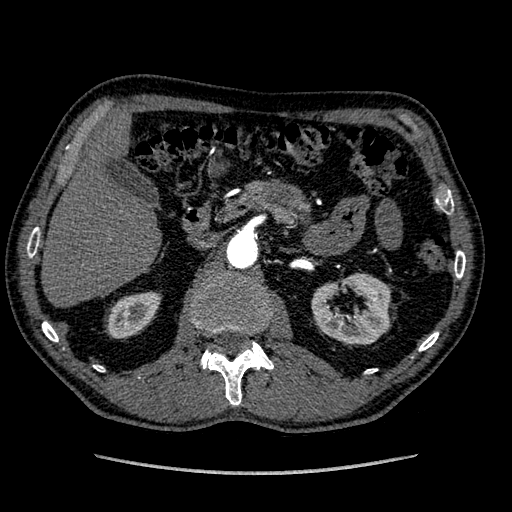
Picture 1: CT, axial slice, soft-tissue window (W 450, L 110).
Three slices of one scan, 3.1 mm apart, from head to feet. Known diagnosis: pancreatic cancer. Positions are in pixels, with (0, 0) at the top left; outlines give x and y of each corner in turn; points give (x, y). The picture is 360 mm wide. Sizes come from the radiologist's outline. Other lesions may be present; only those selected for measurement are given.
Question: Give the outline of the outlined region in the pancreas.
Answer: <outline>278 180 290 186 298 197 298 206 293 211 287 211 273 204 264 201 262 196 262 185 264 181</outline>, 30 mm in long axis, about 50 HU.
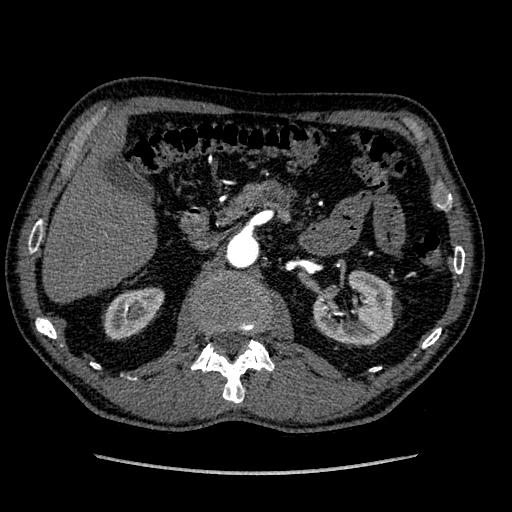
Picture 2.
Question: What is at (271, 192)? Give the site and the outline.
Answer: Outer part of the outlined region in the pancreas, 25 mm in long axis; <outline>271 180 282 184 288 196 288 206 283 207 266 202 260 193 261 183</outline>.
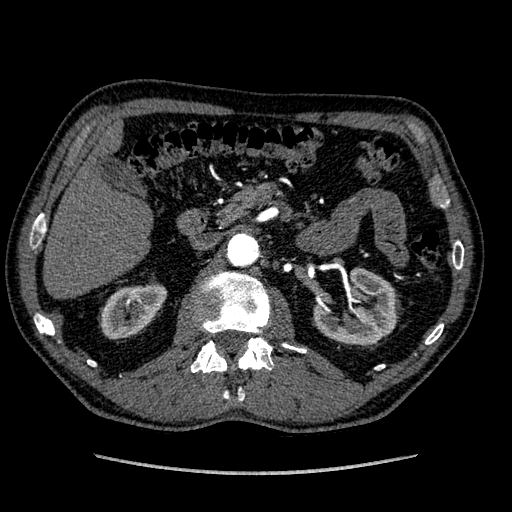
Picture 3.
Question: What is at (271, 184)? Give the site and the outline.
Answer: Outer part of the outlined region in the pancreas, 10 × 9 mm; <outline>270 182 275 183 278 189 277 193 274 195 267 194 265 191 266 184</outline>.